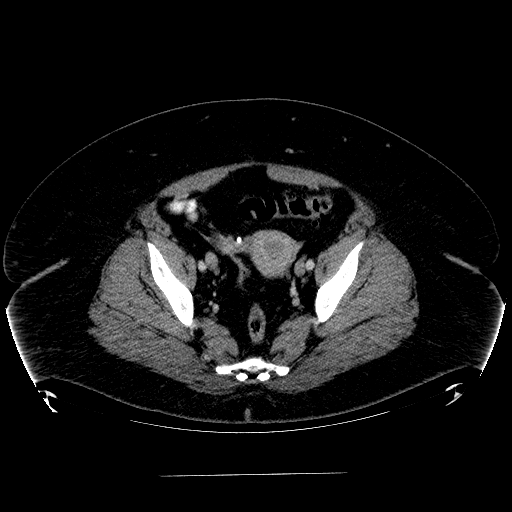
Picture 1: Contrast-enhanced CT, axial slice, soft-tissue window (W 300, L 70).
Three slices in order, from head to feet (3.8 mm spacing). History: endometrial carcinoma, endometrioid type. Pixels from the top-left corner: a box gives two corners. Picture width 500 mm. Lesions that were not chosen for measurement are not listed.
FINDINGS: The region outlined for the tumor in the uterus is seen (3.3 cm in long axis); box x1=261 y1=235 x2=287 y2=267.
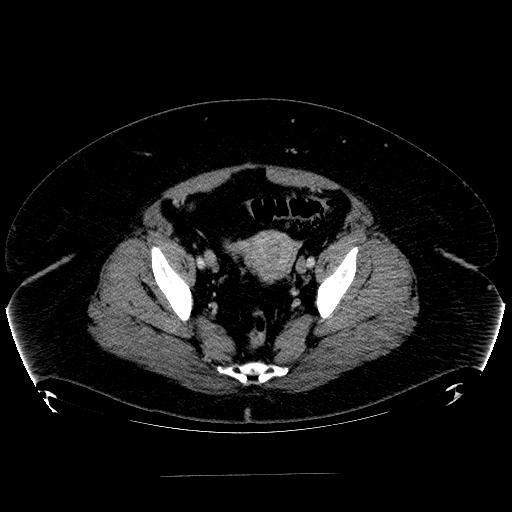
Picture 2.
FINDINGS: The picture shows the region outlined for the tumor in the uterus, 4.0 cm in long axis; box x1=260 y1=238 x2=283 y2=277.
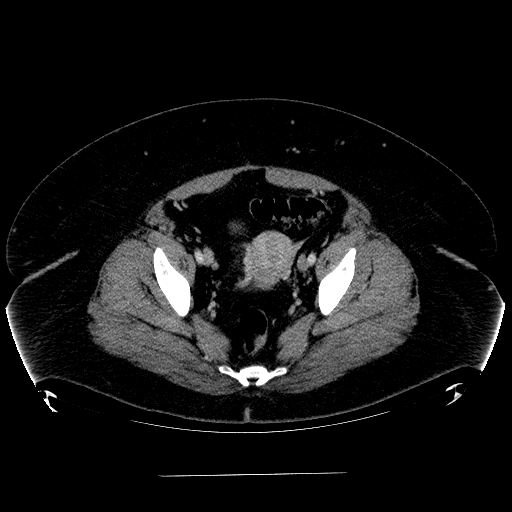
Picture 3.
FINDINGS: Region outlined for the tumor in the uterus: 5.2 × 2.7 cm; box x1=250 y1=236 x2=281 y2=286.